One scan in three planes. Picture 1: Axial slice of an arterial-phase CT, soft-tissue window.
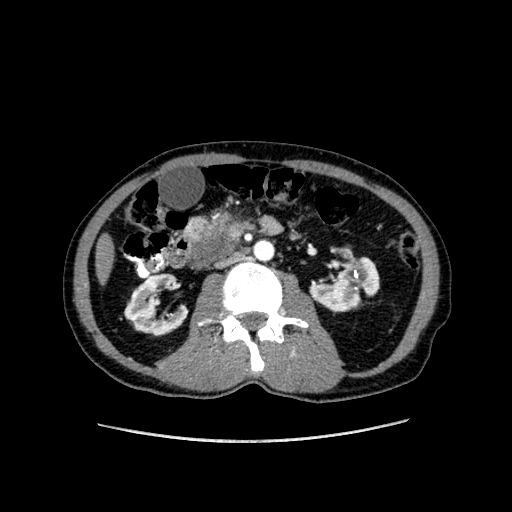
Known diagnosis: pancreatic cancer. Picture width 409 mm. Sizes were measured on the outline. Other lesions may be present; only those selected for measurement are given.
- Mass in the pancreas: 4.2 cm in long axis
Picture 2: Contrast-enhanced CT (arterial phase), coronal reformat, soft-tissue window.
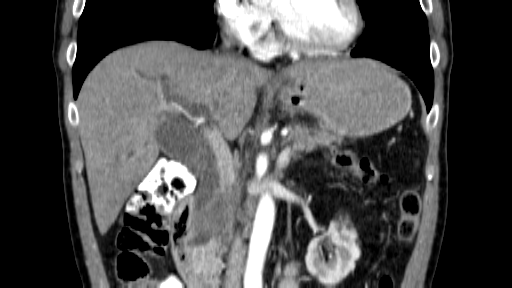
- Mass in the pancreas: 4.7 cm in long axis
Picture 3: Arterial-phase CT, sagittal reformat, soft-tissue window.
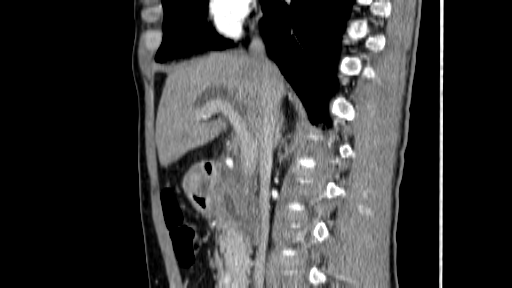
| Finding | Details |
|---|---|
| Tumor in the pancreas | 3.3 × 2.2 cm |
| Mass in the pancreas | 4.2 × 2.3 cm |
In three dimensions the mass in the pancreas is 4.2 × 2.2 × 4.2 cm (long axis, short axis, height), with a volume near 15 mL.